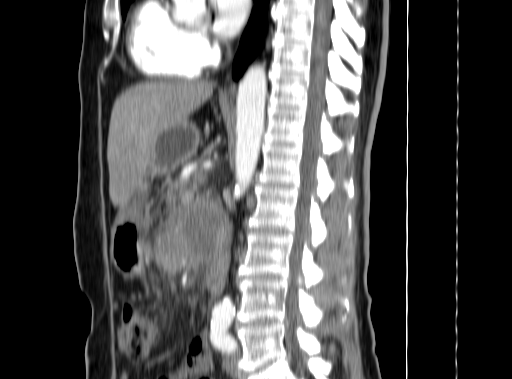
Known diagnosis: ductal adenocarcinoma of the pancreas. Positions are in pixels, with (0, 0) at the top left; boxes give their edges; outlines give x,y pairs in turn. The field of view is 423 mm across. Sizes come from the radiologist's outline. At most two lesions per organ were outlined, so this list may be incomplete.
Lesions selected for measurement: The picture shows a tumor in the head of the pancreas (part 1 of 2), 11 × 3 mm; outline (178,201,177,202,179,204,167,204,166,202). A tumor in the head of the pancreas (part 2 of 2) is seen (72 × 59 mm, mean 50 HU); outline (219,204,228,218,228,238,223,254,206,264,184,267,175,273,169,273,156,265,157,238,163,231,170,210,168,206). The picture shows the outer part of the mesenteric lymph node, 11 × 11 mm; box (left=194, top=170, right=206, bottom=182).
Contrast-enhanced CT, sagittal reformat, soft-tissue window (W 350, L 50).